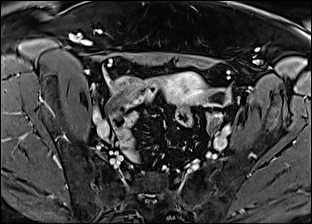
Picture 1: Post-contrast fat-suppressed T1-weighted MRI, oblique axial slice.
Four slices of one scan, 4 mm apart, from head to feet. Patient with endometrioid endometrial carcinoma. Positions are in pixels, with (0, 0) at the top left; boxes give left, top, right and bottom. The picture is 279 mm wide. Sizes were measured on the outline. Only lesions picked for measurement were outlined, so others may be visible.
FINDINGS: The picture shows the uterus, <box>164 72 206 103</box>.
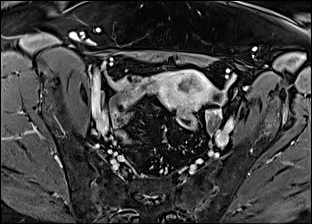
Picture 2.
FINDINGS: Tumor-bearing uterus: <box>158 69 211 109</box>.
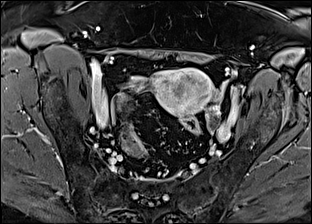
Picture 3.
FINDINGS: The tumor-bearing uterus is seen; <box>151 68 212 116</box>.
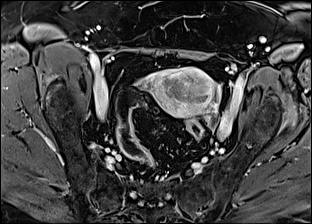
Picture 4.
FINDINGS: The tumor-bearing uterus is seen; <box>150 67 214 118</box>.